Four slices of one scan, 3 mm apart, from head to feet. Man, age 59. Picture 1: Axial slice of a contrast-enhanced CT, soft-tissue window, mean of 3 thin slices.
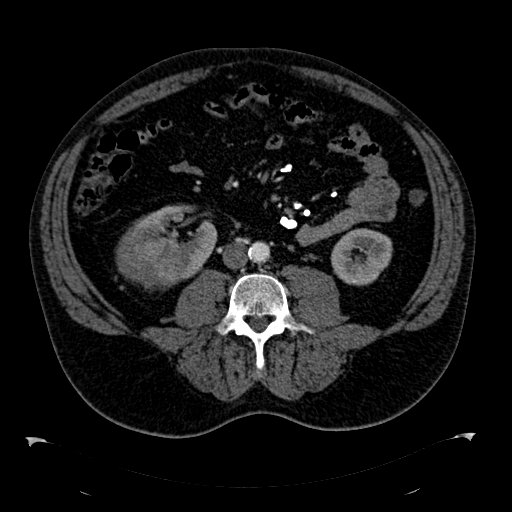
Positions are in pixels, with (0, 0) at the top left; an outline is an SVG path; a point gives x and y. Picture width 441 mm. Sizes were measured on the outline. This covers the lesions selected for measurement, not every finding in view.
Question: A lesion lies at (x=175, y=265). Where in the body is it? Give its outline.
Answer: Tumor in the right kidney, 70 × 55 mm; outline M150 220L158 226L161 235L191 249L193 265L182 279L170 284H143L128 278L118 269L114 256L118 242L137 221Z.
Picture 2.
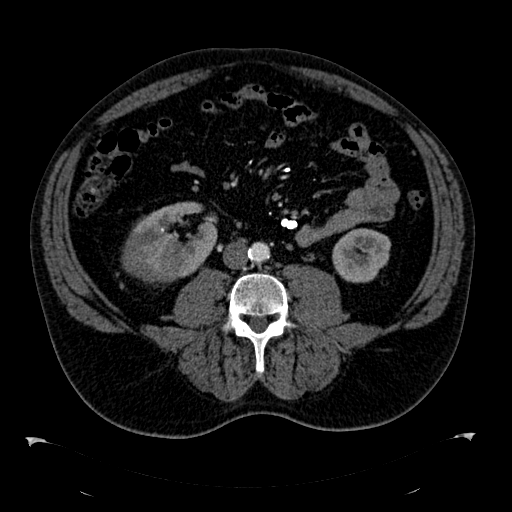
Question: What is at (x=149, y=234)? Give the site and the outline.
Answer: Edge of the tumor in the right kidney, 55 × 52 mm; outline M142 223L154 224L160 231L174 236L180 246L181 266L176 276L168 281H140L129 276L123 267L124 245L133 229Z.
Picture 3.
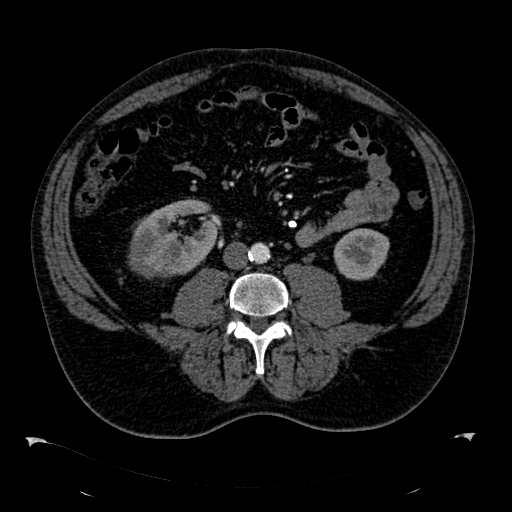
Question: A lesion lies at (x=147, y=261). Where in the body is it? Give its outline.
Answer: Edge of the tumor in the right kidney, 45 × 44 mm; outline M143 228H156L167 232L172 237L177 247V258L172 269L159 277L140 276L131 269L128 262L127 250L131 239L136 231Z.
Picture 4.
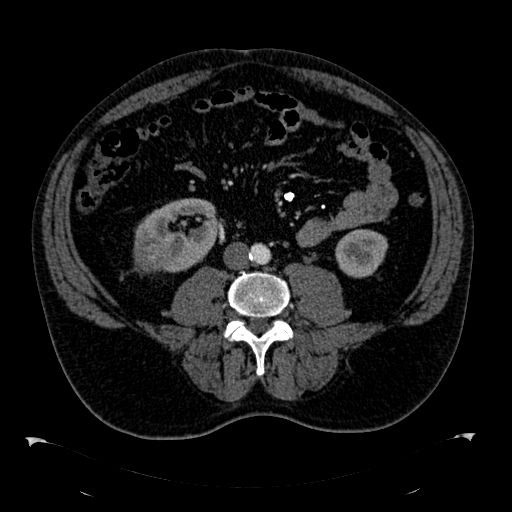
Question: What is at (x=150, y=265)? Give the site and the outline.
Answer: Outer part of the tumor in the right kidney, 37 × 32 mm; outline M153 232L160 234L167 241L169 256L162 269L154 273L146 274L139 271L133 260V246L136 237L142 234Z.
Tissue diagnosis of the tumor in the right kidney: renal cell carcinoma of the clear cell type.